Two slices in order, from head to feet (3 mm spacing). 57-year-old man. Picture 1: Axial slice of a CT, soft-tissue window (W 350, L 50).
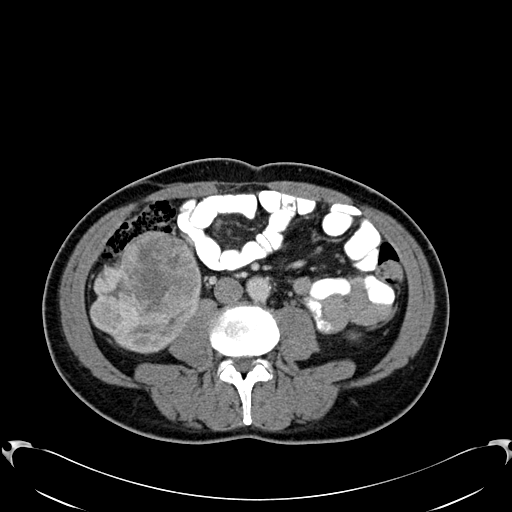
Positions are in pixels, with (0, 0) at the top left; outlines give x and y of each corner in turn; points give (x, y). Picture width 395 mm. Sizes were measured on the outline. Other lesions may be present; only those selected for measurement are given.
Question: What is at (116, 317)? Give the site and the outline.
Answer: Outlined region in the right kidney; <outline>101 295 107 295 116 298 122 307 124 314 124 322 118 330 111 332 101 330 96 328 90 319 89 311 91 305</outline>.
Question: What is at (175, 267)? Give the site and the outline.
Answer: Tumor in the right kidney, 77 × 60 mm, mean 65 HU; <outline>155 230 180 238 191 252 199 273 199 289 192 312 179 325 165 329 150 328 141 321 132 306 121 274 121 257 126 246 139 235</outline>.
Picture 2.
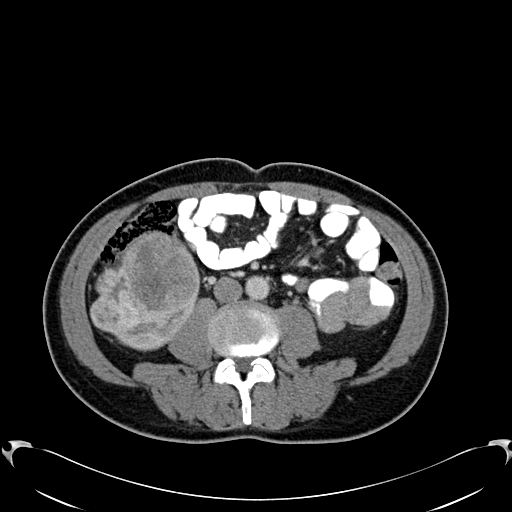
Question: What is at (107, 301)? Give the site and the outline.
Answer: Outlined region in the right kidney; <outline>107 294 110 295 117 301 123 315 122 324 113 330 103 330 97 327 93 323 90 317 90 308 91 304 98 298</outline>.
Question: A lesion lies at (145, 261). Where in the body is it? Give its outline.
Answer: Tumor in the right kidney, 66 mm in long axis, mean 60 HU; <outline>161 231 175 236 185 244 194 261 199 281 197 292 189 303 175 311 149 311 135 301 124 274 123 257 127 245 140 234</outline>.
Pathology of the tumor in the right kidney: renal cell carcinoma of the clear cell type.